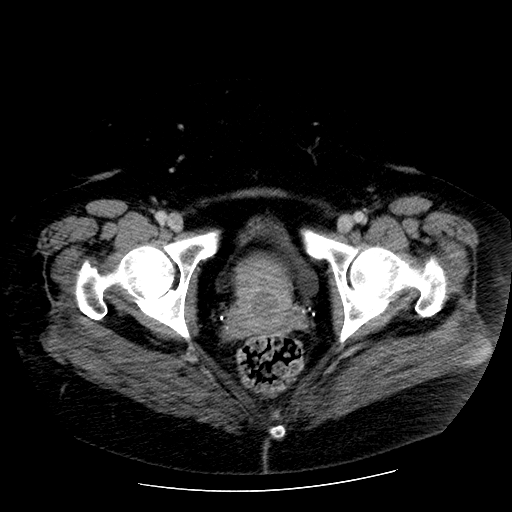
Axial slice of a contrast-enhanced CT, soft-tissue window.
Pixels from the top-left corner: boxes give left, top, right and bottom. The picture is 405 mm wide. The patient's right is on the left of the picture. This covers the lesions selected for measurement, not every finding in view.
- Endometrial mass: 27 × 25 mm; <box>249 287 280 319</box>
The endometrial mass proved to be endometrial carcinoma, endometrioid type.